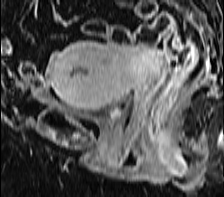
Sagittal reformat of a post-contrast fat-suppressed T1-weighted MRI.
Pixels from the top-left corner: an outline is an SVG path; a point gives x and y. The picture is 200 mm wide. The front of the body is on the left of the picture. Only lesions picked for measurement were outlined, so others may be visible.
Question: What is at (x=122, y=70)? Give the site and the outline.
Answer: Tumor-bearing uterus, 10.7 cm in long axis; outline M78 40H95L102 45L154 47L166 56L169 68L158 90L147 104H134L135 92L129 91L119 98L118 102L100 109H69L66 106L68 103L62 102L53 88L50 75L64 47Z.